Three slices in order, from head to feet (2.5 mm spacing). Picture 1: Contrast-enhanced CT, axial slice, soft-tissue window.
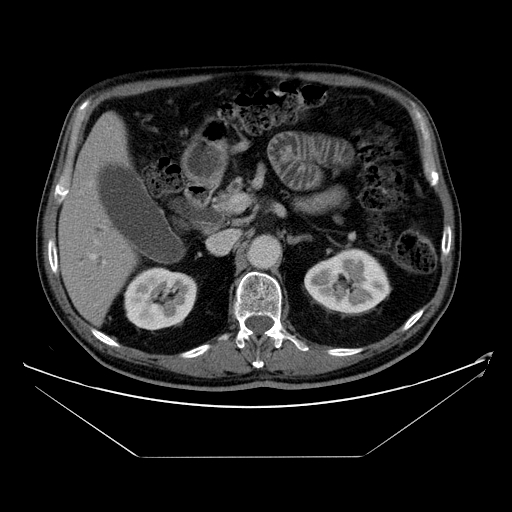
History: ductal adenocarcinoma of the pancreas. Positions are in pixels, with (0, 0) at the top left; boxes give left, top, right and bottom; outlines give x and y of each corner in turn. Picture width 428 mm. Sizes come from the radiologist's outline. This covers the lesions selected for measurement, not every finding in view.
- Edge of the tumor in the head of the pancreas: 11 mm in long axis; <box>217 190 227 202</box>
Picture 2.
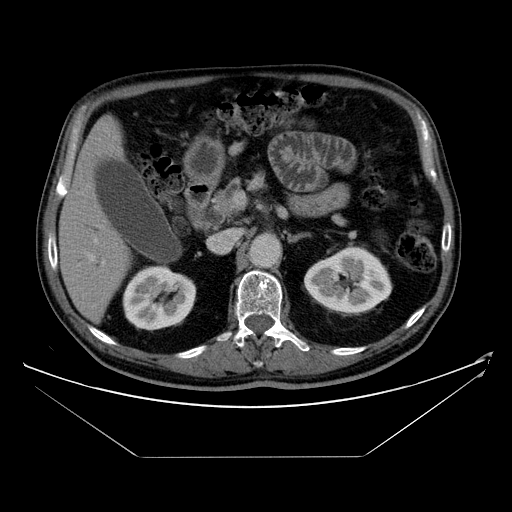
- Edge of the tumor in the head of the pancreas: 22 × 11 mm; <outline>217 191 223 191 227 201 231 207 229 213 224 213 213 203 213 195</outline>
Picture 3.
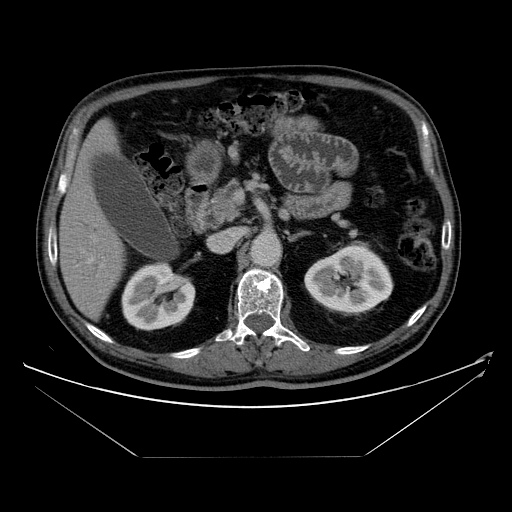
- Tumor in the head of the pancreas: 29 × 16 mm; <outline>219 188 224 189 231 204 237 209 238 214 234 219 227 218 221 212 213 210 211 208 211 199 214 193</outline>